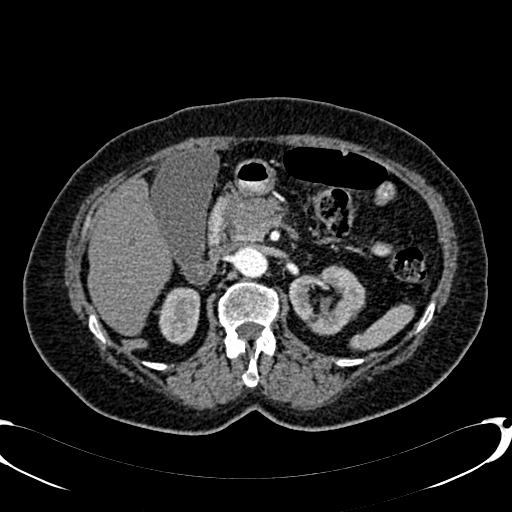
Picture 1: Axial slice of a contrast-enhanced CT, soft-tissue window (W 350, L 50).
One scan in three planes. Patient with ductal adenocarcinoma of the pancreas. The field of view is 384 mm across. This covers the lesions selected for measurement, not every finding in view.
The picture shows a tumor in the head of the pancreas, 39 × 24 mm.
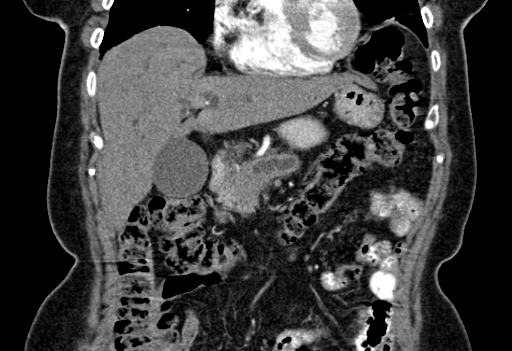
Picture 2: Contrast-enhanced CT, coronal reformat, soft-tissue window.
A tumor in the head of the pancreas is seen (38 mm in long axis).
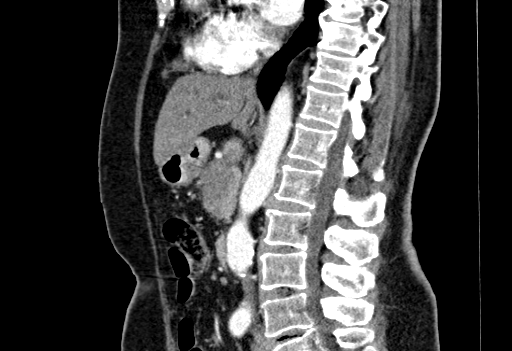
Picture 3: Contrast-enhanced CT, sagittal reformat, soft-tissue window.
The picture shows a tumor in the head of the pancreas, 32 × 26 mm.
Whole tumor in the head of the pancreas: 39 × 24 mm across and 22 mm from top to bottom; volume about 12 mL.